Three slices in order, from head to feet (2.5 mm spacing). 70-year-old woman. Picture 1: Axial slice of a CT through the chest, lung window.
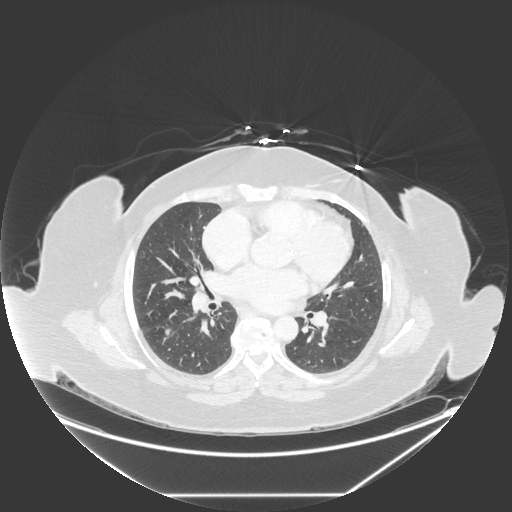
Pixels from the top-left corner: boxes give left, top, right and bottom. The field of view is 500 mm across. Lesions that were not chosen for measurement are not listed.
FINDINGS: The picture shows the outer part of the right lung metastasis, 7 × 6 mm; <box>164 329 170 334</box>.
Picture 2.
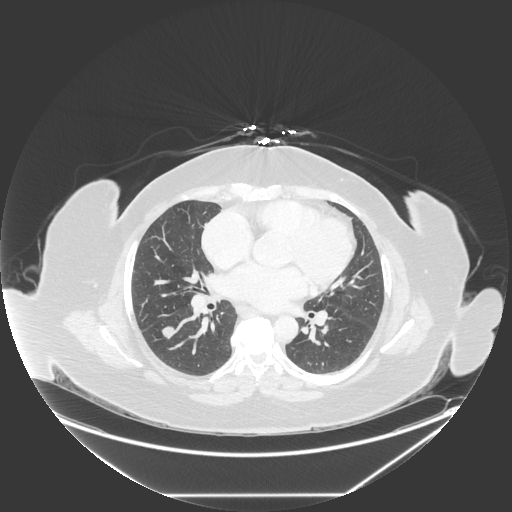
FINDINGS: A right lung metastasis is seen (12 mm in long axis); <box>162 327 173 336</box>.
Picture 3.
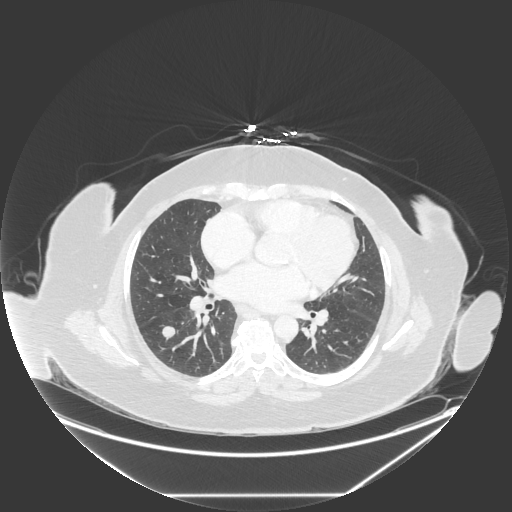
FINDINGS: A right lung metastasis is seen (14 × 11 mm); <box>162 326 175 338</box>.